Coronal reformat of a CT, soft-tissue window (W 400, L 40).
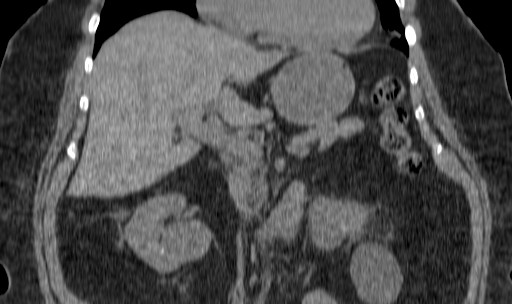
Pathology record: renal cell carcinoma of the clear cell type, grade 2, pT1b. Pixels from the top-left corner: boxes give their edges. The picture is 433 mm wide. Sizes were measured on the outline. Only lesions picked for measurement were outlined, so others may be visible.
Selected for measurement:
- Tumor in the left kidney: 4.6 cm in long axis, mean 20 HU; box (left=308, top=196, right=349, bottom=248)